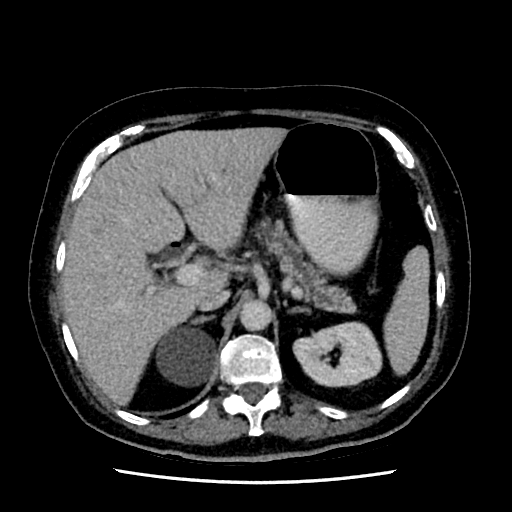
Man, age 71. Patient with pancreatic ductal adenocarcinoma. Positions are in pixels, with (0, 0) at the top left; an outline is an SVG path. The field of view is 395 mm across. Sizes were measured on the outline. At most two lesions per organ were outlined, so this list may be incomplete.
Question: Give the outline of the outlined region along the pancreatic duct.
Answer: Outline M270 226L298 244L310 273L327 293L326 300L319 301L305 289L284 253L262 237V228Z.
Contrast-enhanced CT, axial slice, soft-tissue window.